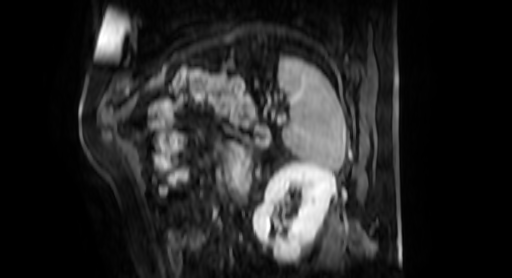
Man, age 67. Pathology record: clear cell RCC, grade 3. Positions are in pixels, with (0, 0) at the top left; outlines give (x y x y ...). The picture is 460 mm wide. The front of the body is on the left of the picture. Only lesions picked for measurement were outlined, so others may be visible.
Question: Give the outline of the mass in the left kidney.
Answer: Outline (277 235 285 241 295 235 299 236 301 247 298 261 281 263 274 258 272 244), 3.0 cm in long axis.
Post-contrast fat-suppressed T1-weighted MRI, sagittal reformat.